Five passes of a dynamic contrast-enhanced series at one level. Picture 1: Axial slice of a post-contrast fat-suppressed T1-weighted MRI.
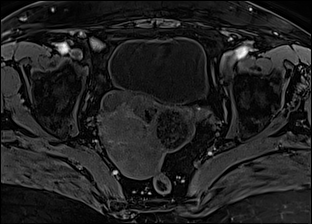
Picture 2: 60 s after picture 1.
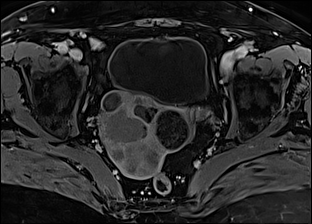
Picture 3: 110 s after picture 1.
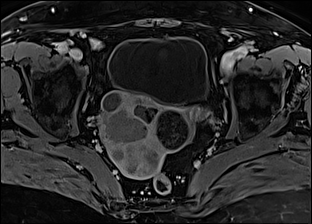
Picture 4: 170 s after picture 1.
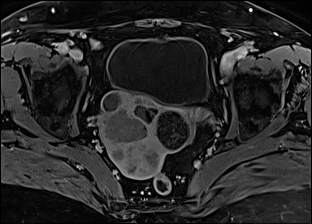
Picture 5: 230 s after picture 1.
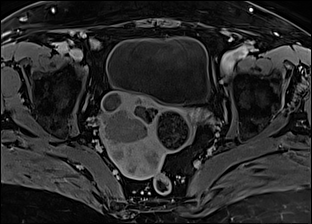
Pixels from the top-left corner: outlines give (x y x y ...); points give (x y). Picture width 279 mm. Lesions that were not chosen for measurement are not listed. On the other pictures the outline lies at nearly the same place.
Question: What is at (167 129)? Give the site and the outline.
Answer: Tumor-bearing uterus, 88 × 71 mm; outline (121 91 179 109 193 123 192 140 182 149 167 155 159 171 148 178 139 179 123 174 108 155 99 133 101 103 110 92).
Compared with picture 1, the tumor-bearing uterus has a signal of 1.4× on picture 2, 1.5× on picture 3, 1.5× on picture 4 and 1.5× on picture 5.
Tissue diagnosis of the tumor in the uterus: endometrioid endometrial carcinoma.